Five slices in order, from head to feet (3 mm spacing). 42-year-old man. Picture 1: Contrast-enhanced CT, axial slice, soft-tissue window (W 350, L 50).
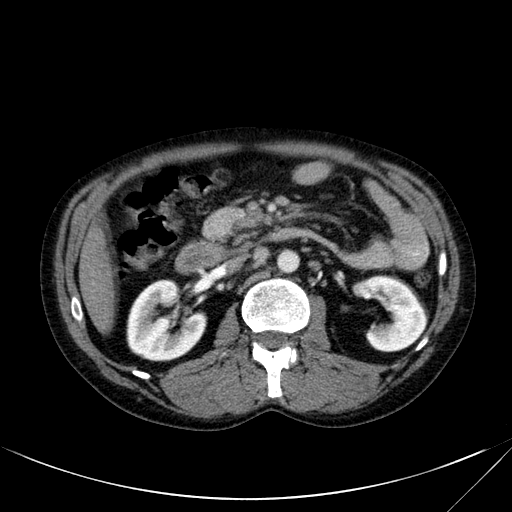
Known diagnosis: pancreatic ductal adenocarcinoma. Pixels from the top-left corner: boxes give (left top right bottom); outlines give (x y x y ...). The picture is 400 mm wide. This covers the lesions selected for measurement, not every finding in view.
[{"finding": "retroperitoneal lymph node", "details": "2.3 × 1.2 cm, mean 80 HU", "outline": "(261 246 270 249 270 253 262 267 254 269 247 269 249 263 254 257 257 247)"}]
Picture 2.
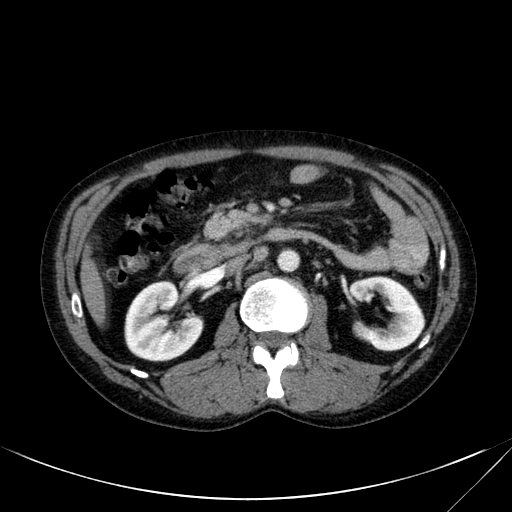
[{"finding": "retroperitoneal lymph node", "details": "1.1 cm in short axis, mean 65 HU", "outline": "(255 247 268 247 265 258 259 267 244 271 246 265 255 259)"}]
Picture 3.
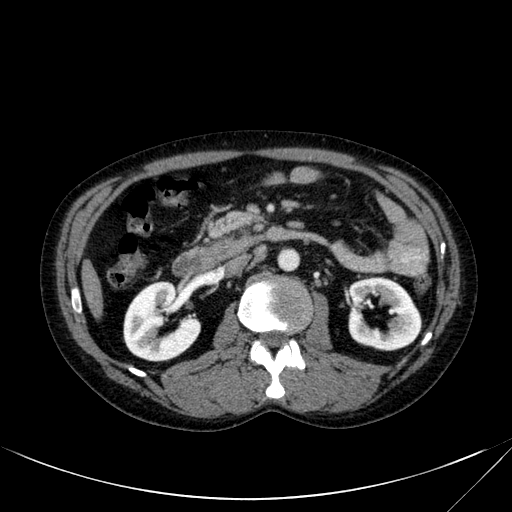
[{"finding": "retroperitoneal lymph node", "details": "2.5 × 1.2 cm, about 70 HU", "outline": "(260 244 266 245 267 249 265 258 256 267 246 270 246 267 256 256 254 251 254 246)"}]
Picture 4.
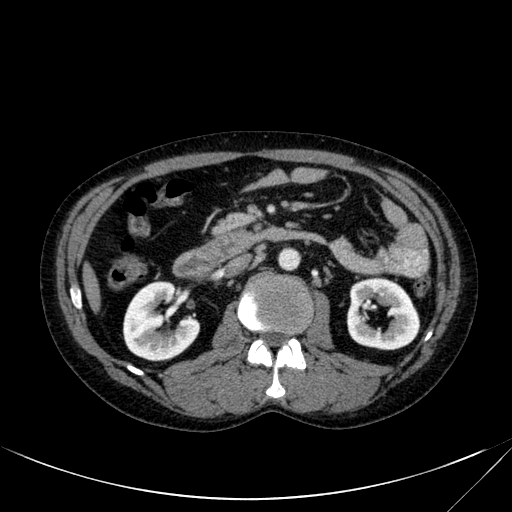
[{"finding": "retroperitoneal lymph node", "details": "2.0 × 1.0 cm, mean 75 HU", "outline": "(258 247 265 247 265 258 255 267 250 267 250 264 256 255 255 249)"}]
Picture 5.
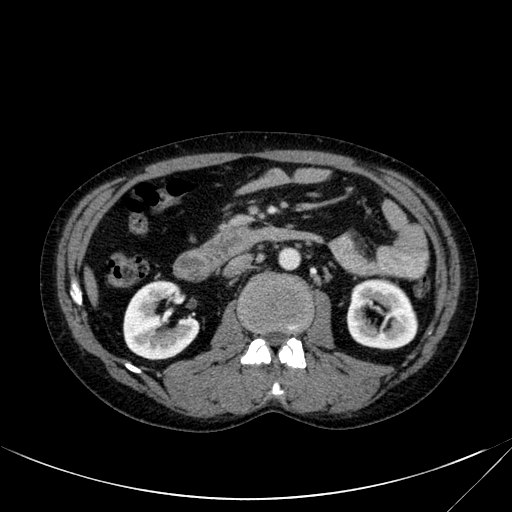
[{"finding": "outer part of the retroperitoneal lymph node", "details": "0.6 cm in short axis", "box": "(255 253 265 263)"}]